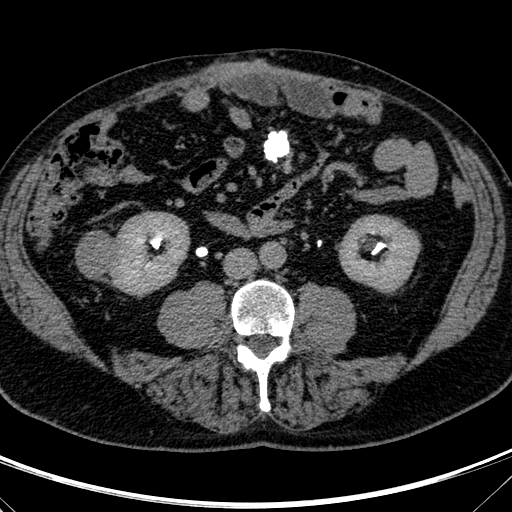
Picture 1: Contrast-enhanced CT (delayed phase), axial slice, soft-tissue window (W 360, L 60).
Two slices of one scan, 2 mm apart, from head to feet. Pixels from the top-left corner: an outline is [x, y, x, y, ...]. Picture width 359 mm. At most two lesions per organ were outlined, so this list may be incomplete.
[{"finding": "right renal mass", "details": "36 × 32 mm", "outline": "[99, 230, 117, 240, 120, 259, 118, 263, 100, 277, 91, 279, 78, 270, 75, 261, 75, 252, 84, 233]"}]
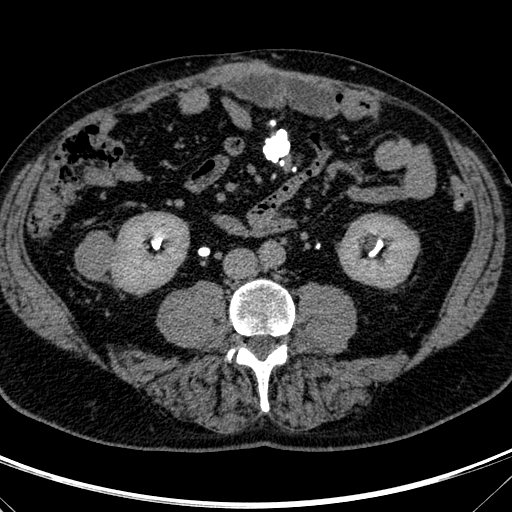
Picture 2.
[{"finding": "right renal mass", "details": "36 × 30 mm", "outline": "[95, 231, 103, 231, 108, 233, 115, 242, 118, 250, 118, 259, 99, 278, 89, 279, 83, 276, 76, 266, 76, 249, 86, 235]"}]
The right renal mass proved to be renal cell carcinoma of the clear cell type.